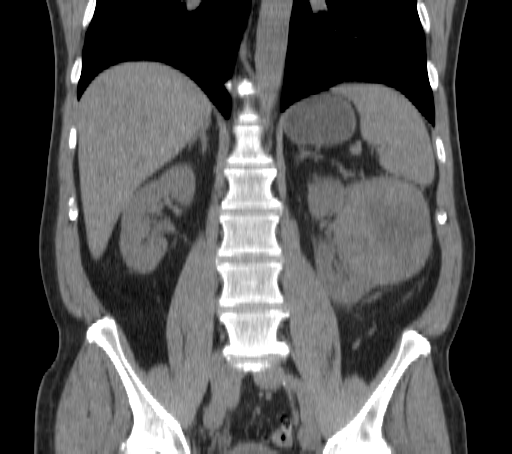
TECHNIQUE: CT without IV contrast, coronal reformat, soft-tissue window (W 400, L 40).
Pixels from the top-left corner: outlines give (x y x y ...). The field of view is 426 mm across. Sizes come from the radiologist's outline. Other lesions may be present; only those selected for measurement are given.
FINDINGS: Mass in the left kidney: 92 × 80 mm, about 30 HU; outline (372 177 397 177 418 188 423 195 429 217 430 243 423 265 407 280 393 284 370 283 348 269 335 232 352 188).
IMPRESSION: Pathology of the mass in the left kidney: clear cell renal cell carcinoma.